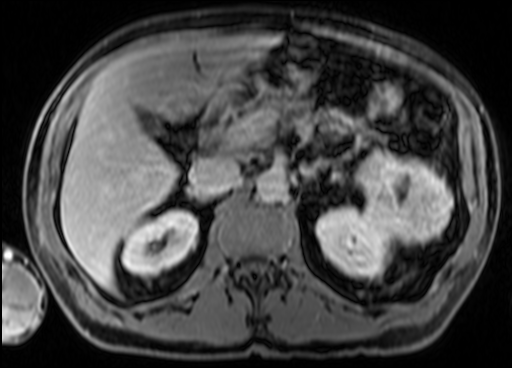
Picture 1: Axial slice of a post-contrast fat-suppressed T1-weighted MRI.
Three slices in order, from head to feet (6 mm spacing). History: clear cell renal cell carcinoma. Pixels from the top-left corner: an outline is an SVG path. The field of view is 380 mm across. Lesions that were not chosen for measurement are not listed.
- Left renal mass: 74 mm in long axis; outline M390 152L429 162L446 186V212L440 226L430 234L414 241H404L390 236L367 212V194L357 183L358 170L364 162L378 153Z
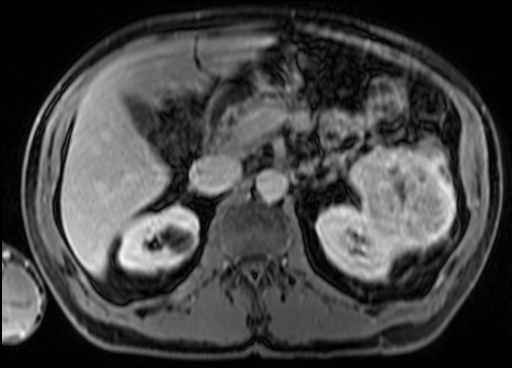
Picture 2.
- Left renal mass: 88 × 83 mm; outline M432 136L440 141L447 156L446 175L453 189L452 217L445 231L436 241L418 249H399L389 245L363 218L360 208L361 198L349 182V171L357 156L376 144H393L413 149L420 137Z
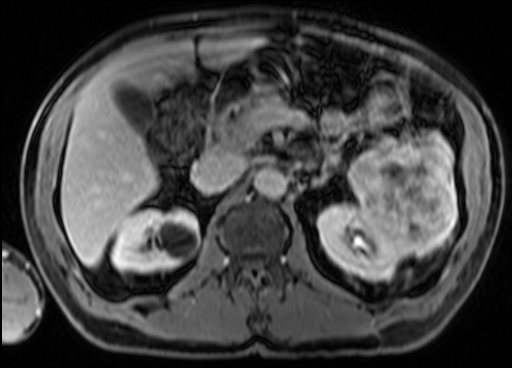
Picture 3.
- Left renal mass: 90 mm in long axis; outline M405 138L431 141L440 144L445 153L454 181L455 213L446 236L435 245L415 252L395 251L373 233L363 219L358 199L350 186L349 172L358 153L377 140Z